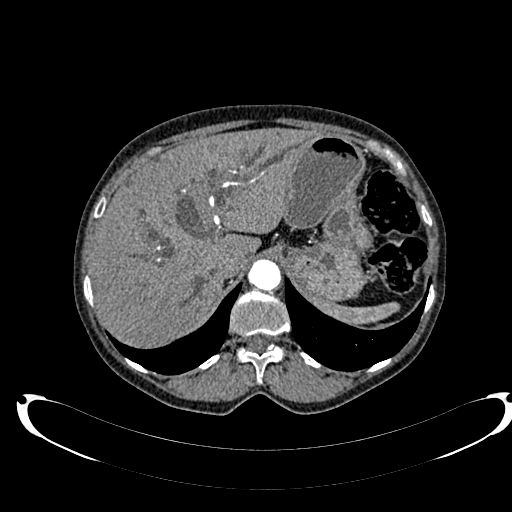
Contrast-enhanced CT, axial slice, soft-tissue window (W 350, L 50).
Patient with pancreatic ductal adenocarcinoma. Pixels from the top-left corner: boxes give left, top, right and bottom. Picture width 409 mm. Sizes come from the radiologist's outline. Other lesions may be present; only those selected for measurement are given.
- Lesion in the liver: 0.8 × 0.8 cm; <box>273 129 282 138</box>